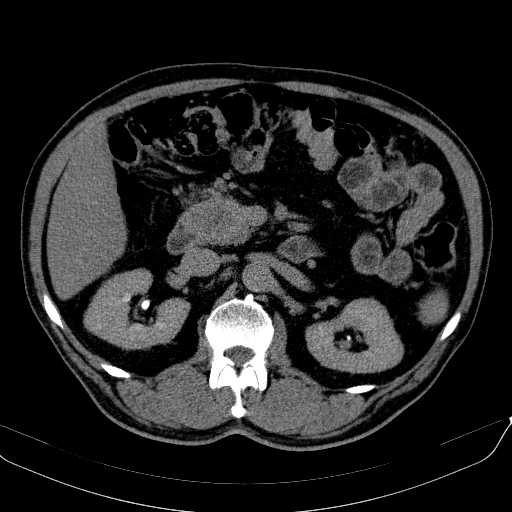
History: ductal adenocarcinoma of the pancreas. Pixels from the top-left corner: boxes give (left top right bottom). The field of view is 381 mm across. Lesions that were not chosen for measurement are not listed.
The picture shows a tumor in the head of the pancreas, 30 × 24 mm; box (194 202 232 232).
Axial slice of a CT, soft-tissue window (W 300, L 70).